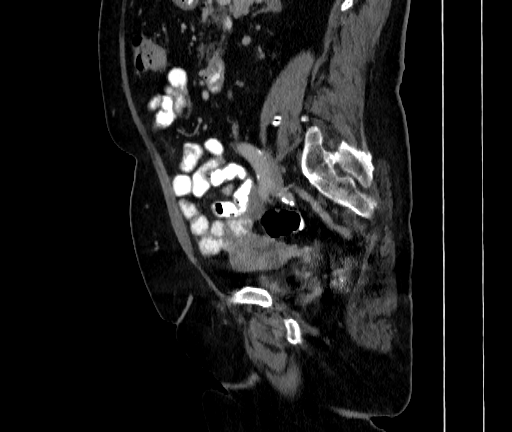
TECHNIQUE: Venous-phase CT, sagittal reformat, soft-tissue window (W 400, L 90).
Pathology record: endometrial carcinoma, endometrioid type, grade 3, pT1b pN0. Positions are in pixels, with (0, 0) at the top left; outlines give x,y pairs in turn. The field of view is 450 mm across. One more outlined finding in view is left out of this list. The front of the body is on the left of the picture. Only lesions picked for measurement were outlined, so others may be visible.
FINDINGS: The picture shows the tumor-bearing uterus, 67 × 32 mm, about 60 HU; outline (248,234,271,237,274,241,297,246,303,252,276,269,245,272,233,269,228,257,229,242).